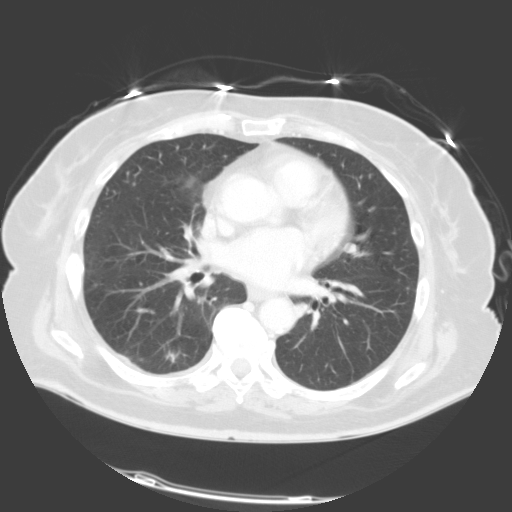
Picture 1: CT, axial slice through the chest, lung window (W 1500, L −600), mean of 3 thin slices.
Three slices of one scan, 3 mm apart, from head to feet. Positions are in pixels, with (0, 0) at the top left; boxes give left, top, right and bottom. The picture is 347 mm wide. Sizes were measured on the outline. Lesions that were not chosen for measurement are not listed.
- Edge of the right pulmonary lesion: 4 × 3 mm; <box>170 353 174 359</box>
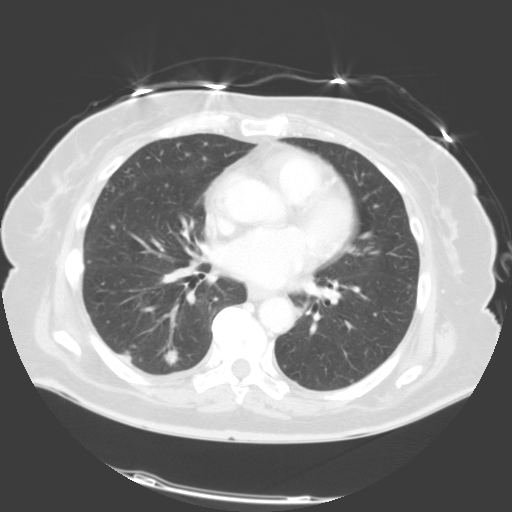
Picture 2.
- Right pulmonary lesion: 10 × 8 mm; <box>165 350 177 363</box>
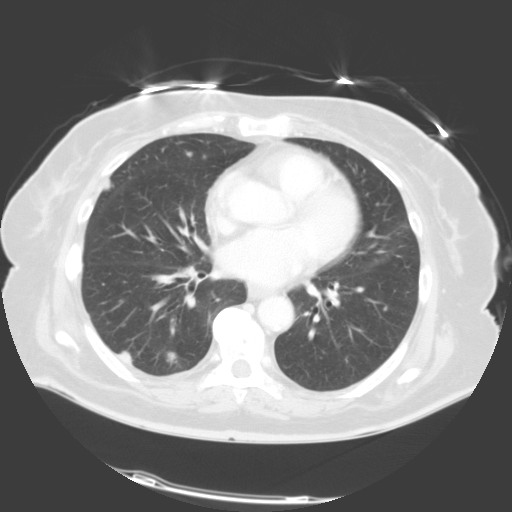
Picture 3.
- Right pulmonary lesion: 6 × 6 mm; <box>168 352 175 360</box>